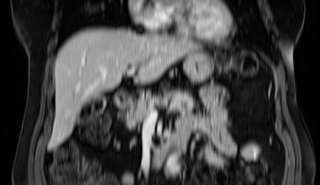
Coronal reformat of a post-contrast fat-suppressed T1-weighted MRI.
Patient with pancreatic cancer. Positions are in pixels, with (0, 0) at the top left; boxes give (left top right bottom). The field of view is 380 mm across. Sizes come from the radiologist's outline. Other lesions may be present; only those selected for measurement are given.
[{"finding": "tumor in the pancreas", "details": "26 mm in long axis", "box": "(133 101 151 119)"}]